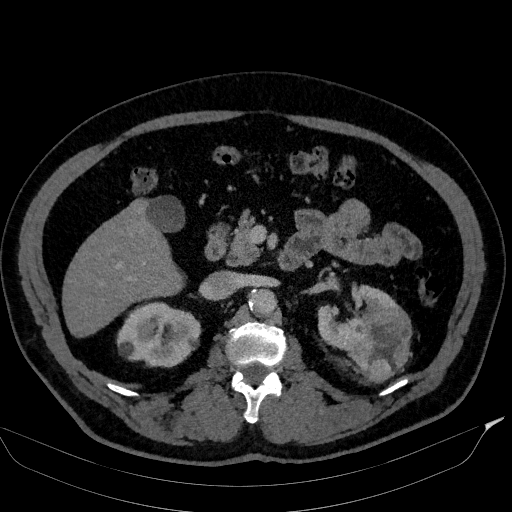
Axial slice of a venous-phase CT, soft-tissue window (W 400, L 90).
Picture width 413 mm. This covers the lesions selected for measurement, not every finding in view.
- Left renal mass: 7.5 × 5.1 cm
The left renal mass proved to be clear cell RCC.